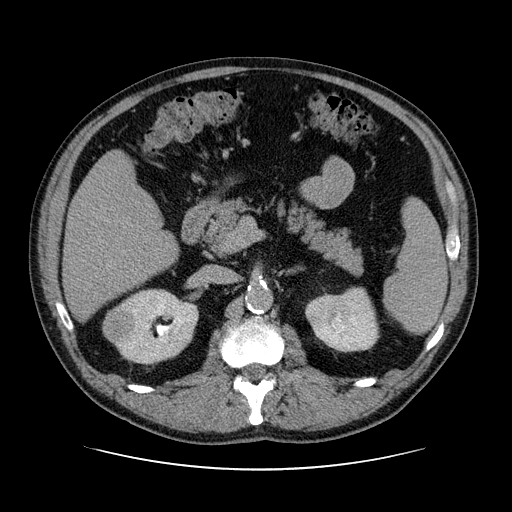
Axial slice of a contrast-enhanced CT (delayed phase), soft-tissue window (W 350, L 50).
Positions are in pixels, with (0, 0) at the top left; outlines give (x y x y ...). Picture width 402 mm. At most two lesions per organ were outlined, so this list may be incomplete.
The picture shows a tumor in the right kidney, 2.9 × 2.6 cm, mean 75 HU; outline (118 308 126 309 131 311 134 315 136 322 135 329 132 335 129 338 121 341 111 341 109 340 103 332 102 327 104 318 107 313 111 310).
Tissue diagnosis of the tumor in the right kidney: clear cell renal cell carcinoma.